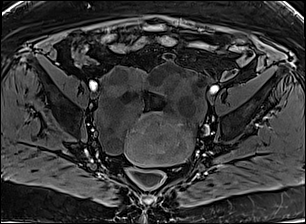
Picture 1: Axial slice of a post-contrast fat-suppressed T1-weighted MRI.
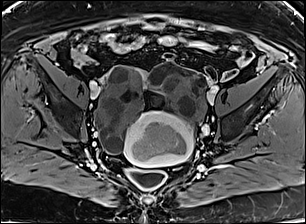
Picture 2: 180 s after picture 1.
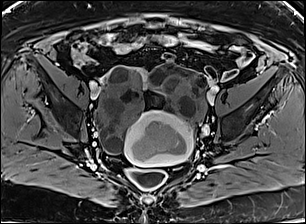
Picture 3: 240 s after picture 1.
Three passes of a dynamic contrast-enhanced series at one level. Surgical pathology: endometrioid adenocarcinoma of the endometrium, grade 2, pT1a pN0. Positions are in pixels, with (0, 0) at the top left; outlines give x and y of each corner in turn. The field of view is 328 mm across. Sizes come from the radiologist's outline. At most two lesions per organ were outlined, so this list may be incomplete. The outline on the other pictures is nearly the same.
The picture shows a right ovarian mass, 98 × 49 mm; <outline>120 65 141 74 144 106 139 117 126 130 121 152 112 155 103 150 94 112 104 79 113 67</outline>. An endometrial mass is seen (66 × 42 mm); <outline>156 117 170 121 187 139 189 147 184 156 162 155 140 163 131 159 129 144 144 123</outline>. The picture shows a lesion in the left ovary, 78 × 56 mm; <outline>172 61 205 74 207 108 203 121 191 123 165 108 162 102 152 106 151 96 162 95 151 91 148 87 147 77 153 67</outline>.
Signal of the right ovarian mass, relative to picture 1: 1.2× on picture 2 and 1.2× on picture 3.